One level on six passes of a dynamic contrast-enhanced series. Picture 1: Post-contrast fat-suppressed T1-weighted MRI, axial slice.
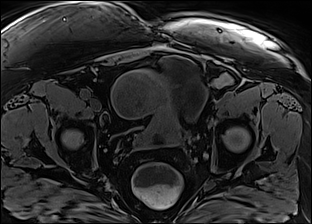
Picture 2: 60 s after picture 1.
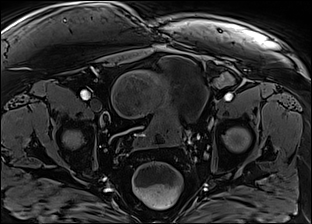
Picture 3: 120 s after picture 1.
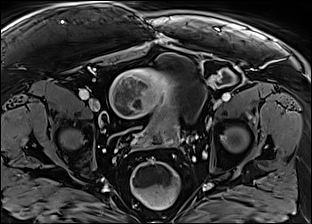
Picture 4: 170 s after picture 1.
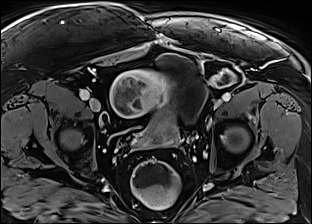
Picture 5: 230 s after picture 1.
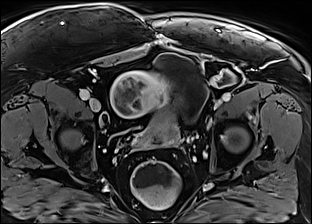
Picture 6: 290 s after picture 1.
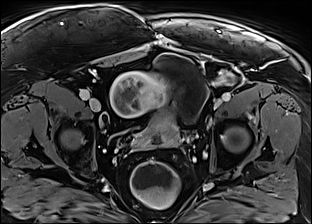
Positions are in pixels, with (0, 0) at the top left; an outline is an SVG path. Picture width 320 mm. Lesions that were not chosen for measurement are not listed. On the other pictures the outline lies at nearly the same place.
FINDINGS:
1. Pelvic lymph node: 19 × 11 mm; outline M103 111H105L107 112L109 116V122L101 128L99 127V116Z.
2. The picture shows the uterus with the tumor inside it, 94 mm in long axis; outline M131 71L155 72L176 83L180 132L176 146L136 151L132 149L153 110L127 117L114 111L110 101V91L119 74Z.
Signal of the uterus with the tumor inside it, relative to picture 1: 1.1× on picture 2, 2.0× on picture 3, 2.0× on picture 4, 2.1× on picture 5 and 2.2× on picture 6.
IMPRESSION: The tumor in the uterus proved to be endometrioid endometrial carcinoma.